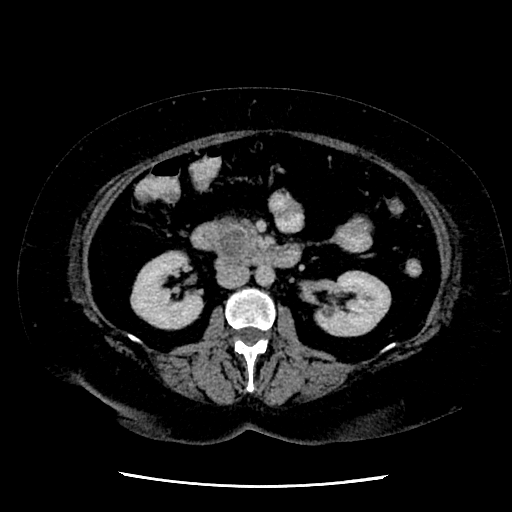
Picture 1: Axial slice of a venous-phase CT, soft-tissue window (W 300, L 70).
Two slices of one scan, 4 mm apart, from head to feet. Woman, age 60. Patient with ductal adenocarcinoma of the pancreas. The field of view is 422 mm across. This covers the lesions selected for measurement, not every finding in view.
- Pancreatic head mass: 3.8 cm in long axis, mean 60 HU
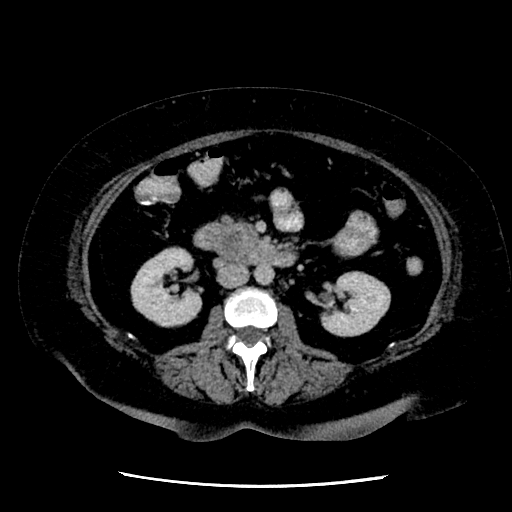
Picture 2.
- Pancreatic head mass: 3.5 cm in long axis, mean 65 HU